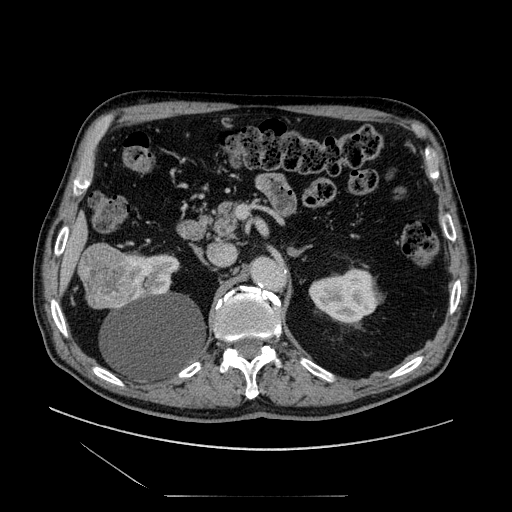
Picture 1: Venous-phase CT, axial slice, soft-tissue window (W 350, L 50).
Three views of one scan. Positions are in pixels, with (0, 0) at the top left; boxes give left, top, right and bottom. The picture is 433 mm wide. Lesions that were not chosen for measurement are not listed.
- Mass in the right kidney: 57 × 50 mm, averaging 70 HU; <box>77 242 135 309</box>
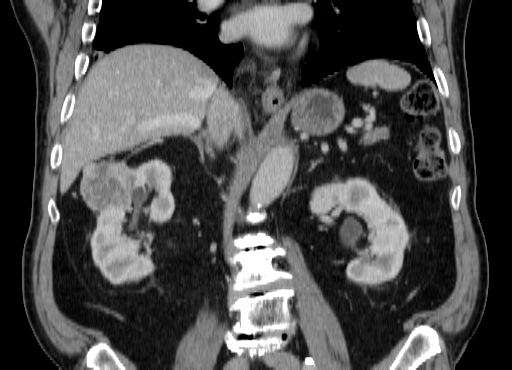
Picture 2: Coronal reformat of a venous-phase CT, soft-tissue window (W 350, L 50).
- Mass in the right kidney: 52 × 49 mm, mean 70 HU; <box>80 160 135 212</box>
- Mediastinal lymph node: 13 × 10 mm, mean −30 HU; <box>240 59 255 70</box>
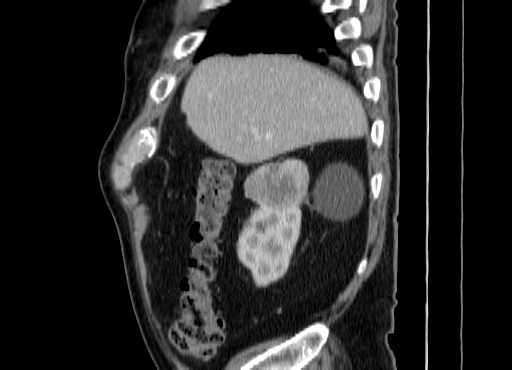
Picture 3: Sagittal reformat of a venous-phase CT, soft-tissue window (W 350, L 50).
- Mass in the right kidney: 58 mm in long axis, mean 70 HU; <box>244 157 308 209</box>
Over the whole scan the mass in the right kidney measures 57 × 50 mm across and 48 mm from top to bottom, about 61 mL.
The mass in the right kidney proved to be clear cell renal cell carcinoma.